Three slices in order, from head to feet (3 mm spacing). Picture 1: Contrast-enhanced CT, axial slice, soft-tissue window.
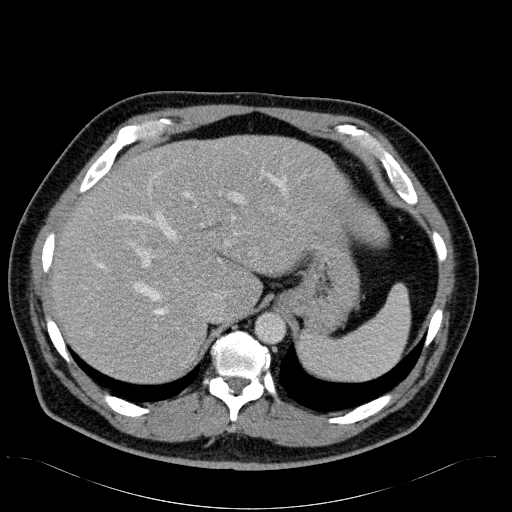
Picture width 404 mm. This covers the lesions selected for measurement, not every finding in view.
- Outer part of the hepatic lesion (no. 1): 10 × 9 mm
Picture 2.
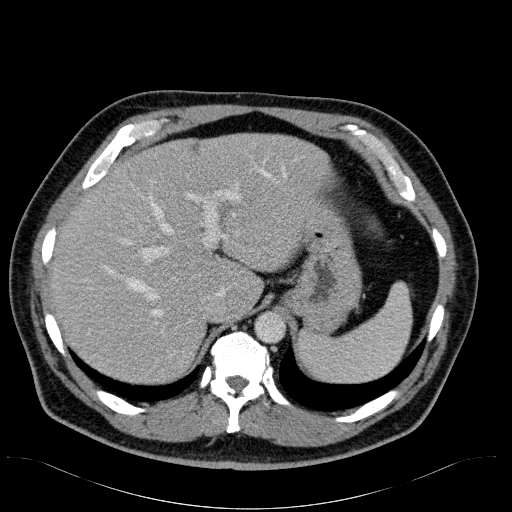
- Hepatic lesion (no. 1): 16 × 14 mm
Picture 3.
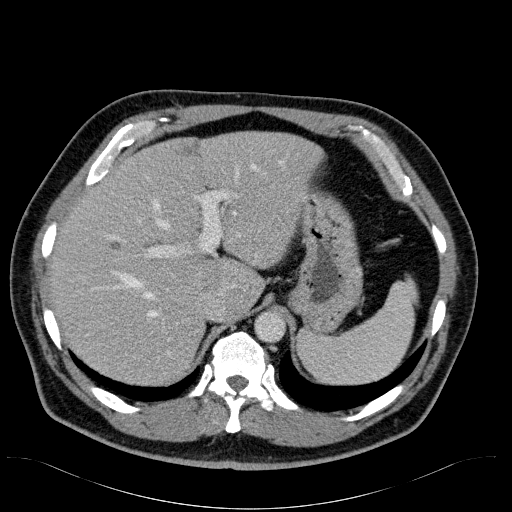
- Hepatic lesion (no. 2): 11 × 8 mm
- Hepatic lesion (no. 1): 22 × 17 mm